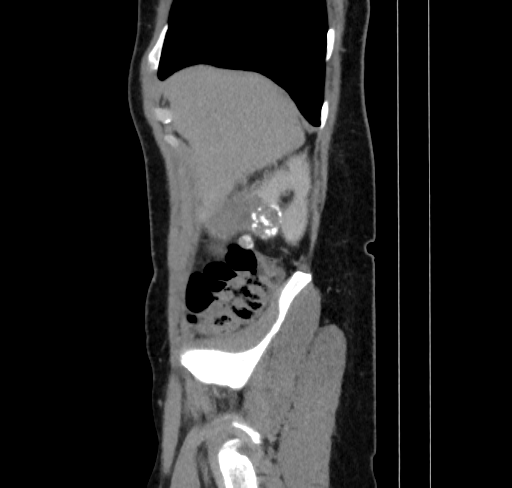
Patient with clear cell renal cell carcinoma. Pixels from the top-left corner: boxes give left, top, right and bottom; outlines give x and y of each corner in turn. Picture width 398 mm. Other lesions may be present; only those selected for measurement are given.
[{"finding": "edge of the right renal mass (part 1 of 3)", "details": "8 mm in long axis", "box": "<box>214 247 223 252</box>"}, {"finding": "edge of the right renal mass (part 2 of 3)", "details": "30 mm in long axis", "outline": "<outline>220 204 230 204 234 212 230 215 235 225 238 227 232 234 226 238 215 238 211 237 209 233 207 232 202 215</outline>"}, {"finding": "edge of the right renal mass (part 3 of 3)", "details": "16 × 3 mm", "outline": "<outline>243 198 242 200 237 201 223 200 223 199</outline>"}, {"finding": "lesion in the right kidney", "details": "44 × 26 mm", "outline": "<outline>259 202 275 202 280 207 282 217 275 234 272 237 265 238 256 234 250 234 253 242 252 247 242 248 237 241 246 231 245 221 249 217 252 207</outline>"}]
Delayed-phase CT, sagittal reformat, soft-tissue window.